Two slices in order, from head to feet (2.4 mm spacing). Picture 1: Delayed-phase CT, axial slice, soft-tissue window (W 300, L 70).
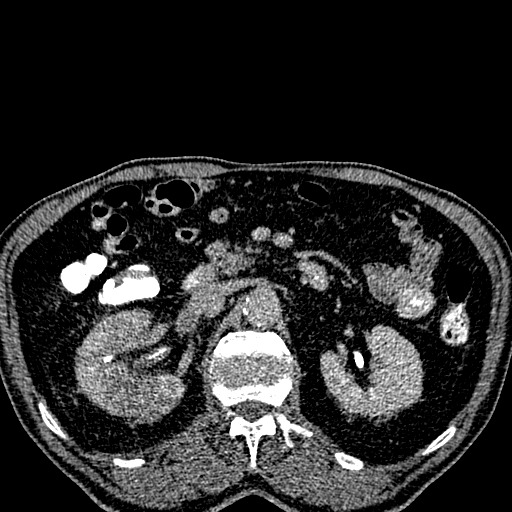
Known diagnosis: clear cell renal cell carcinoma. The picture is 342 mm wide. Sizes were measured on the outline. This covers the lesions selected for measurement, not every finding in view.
- Region outlined for the tumor in the right kidney (part 1 of 2): 78 × 73 mm
- Region outlined for the tumor in the right kidney (part 2 of 2): 21 × 13 mm
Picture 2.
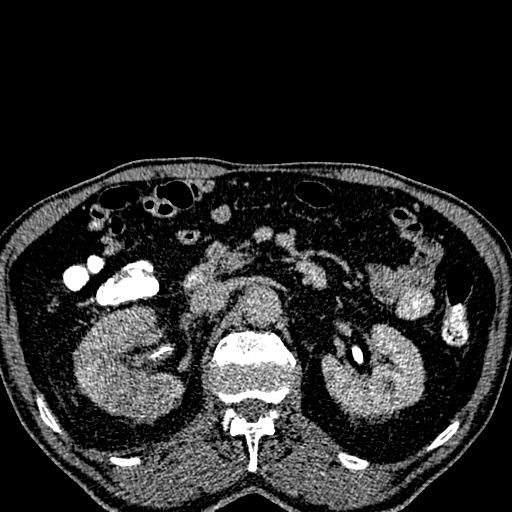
- Region outlined for the tumor in the right kidney (part 1 of 2): 78 × 71 mm
- Region outlined for the tumor in the right kidney (part 2 of 2): 13 mm in long axis